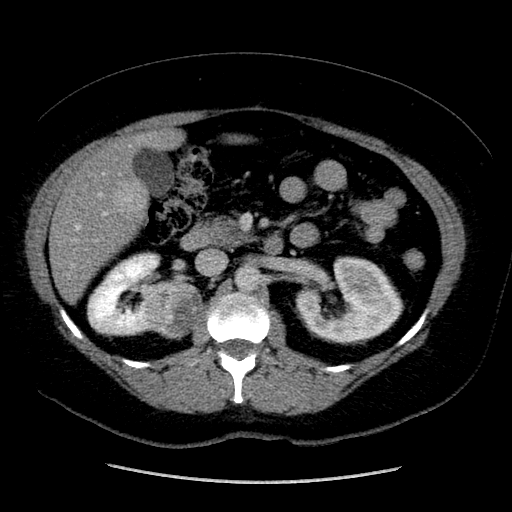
TECHNIQUE: Contrast-enhanced CT, axial slice, soft-tissue window (W 300, L 70).
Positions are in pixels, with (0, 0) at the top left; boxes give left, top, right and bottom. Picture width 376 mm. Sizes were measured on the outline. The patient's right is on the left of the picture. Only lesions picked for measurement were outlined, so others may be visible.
FINDINGS:
1. A lesion in the liver is seen (2.7 × 2.3 cm, averaging 100 HU); <box>113 178 148 211</box>.
2. Mass in the right kidney: 4.7 × 4.2 cm, mean 85 HU; <box>142 280 202 335</box>.